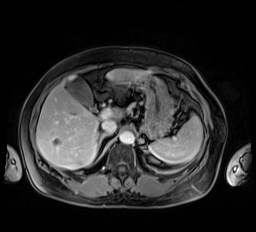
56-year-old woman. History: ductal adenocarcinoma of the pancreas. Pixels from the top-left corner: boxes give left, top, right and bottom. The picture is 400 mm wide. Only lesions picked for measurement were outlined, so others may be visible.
FINDINGS: The picture shows the outer part of the lesion in the liver, 14 × 10 mm; <box>52 138 60 144</box>.
Post-contrast fat-suppressed T1-weighted MRI, axial slice.